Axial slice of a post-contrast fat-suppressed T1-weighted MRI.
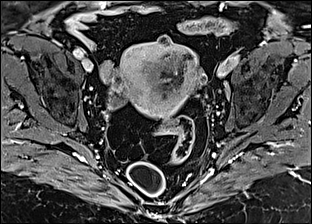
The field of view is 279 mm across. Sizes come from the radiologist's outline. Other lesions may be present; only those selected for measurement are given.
- Tumor-bearing uterus: 7.5 cm in long axis
The tumor in the uterus proved to be endometrial carcinoma, endometrioid type.